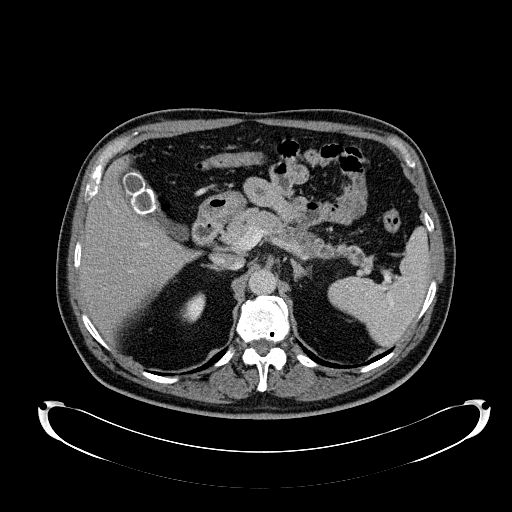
TECHNIQUE: Axial slice of a CT, soft-tissue window (W 350, L 50).
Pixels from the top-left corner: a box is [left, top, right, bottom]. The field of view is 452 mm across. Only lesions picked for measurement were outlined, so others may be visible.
FINDINGS: Pancreatic body mass: 43 mm in long axis, averaging 60 HU; box [275, 227, 322, 259].
IMPRESSION: Pathology of the pancreatic body mass: ductal adenocarcinoma of the pancreas.